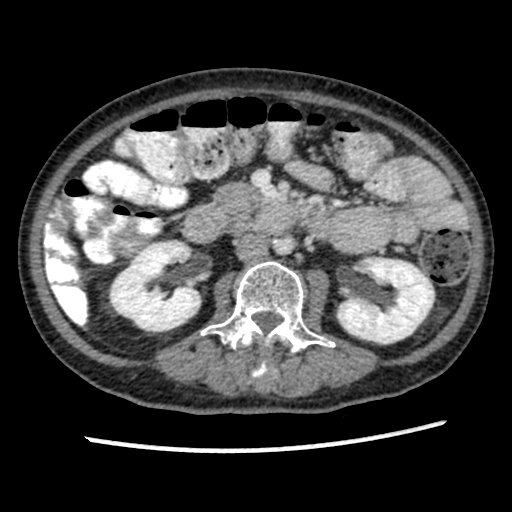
TECHNIQUE: Axial slice of a contrast-enhanced CT, soft-tissue window.
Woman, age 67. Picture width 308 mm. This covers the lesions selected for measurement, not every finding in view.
FINDINGS: Tumor in the head of the pancreas: 2.9 × 2.2 cm.
IMPRESSION: Pathology of the tumor in the head of the pancreas: pancreatic ductal adenocarcinoma.